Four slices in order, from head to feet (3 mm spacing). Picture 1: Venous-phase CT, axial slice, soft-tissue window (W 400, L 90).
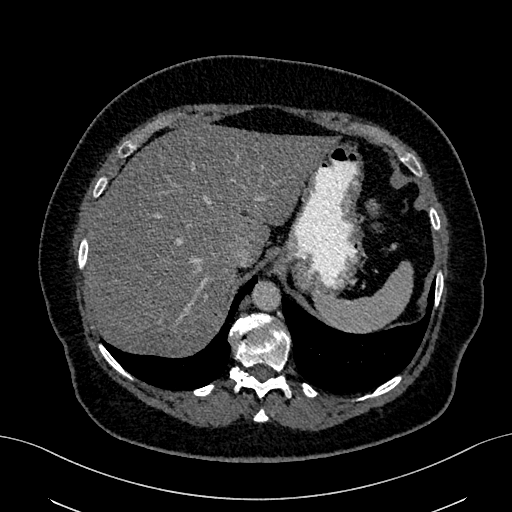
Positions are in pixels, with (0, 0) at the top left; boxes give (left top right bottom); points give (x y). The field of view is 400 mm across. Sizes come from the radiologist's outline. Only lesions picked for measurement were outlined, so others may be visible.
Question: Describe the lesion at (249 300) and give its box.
Answer: Outer part of the lymph node, 1.2 × 0.7 cm; box (240 295 251 308).
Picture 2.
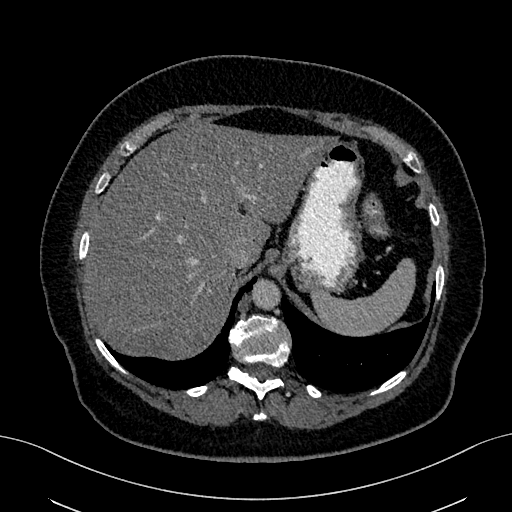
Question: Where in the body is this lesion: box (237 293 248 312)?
Answer: Lymph node, 1.6 × 0.9 cm, mean 20 HU.
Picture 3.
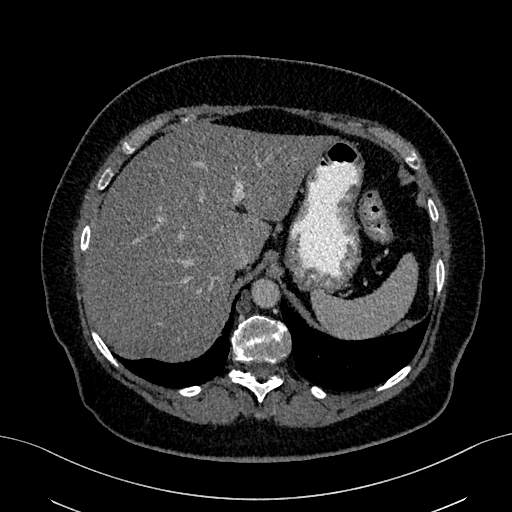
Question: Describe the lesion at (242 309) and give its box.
Answer: Lymph node, 1.9 × 1.1 cm, averaging 0 HU; box (236 290 249 313).
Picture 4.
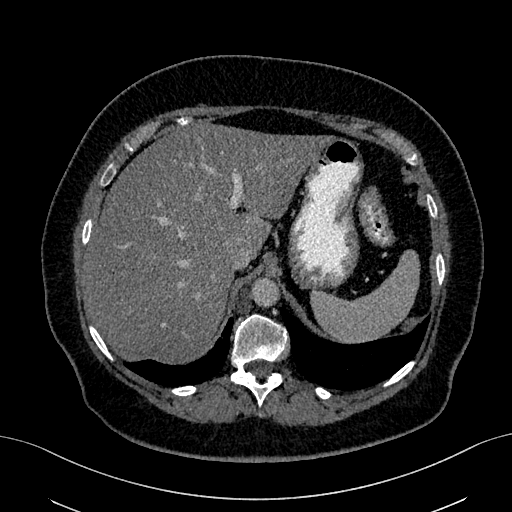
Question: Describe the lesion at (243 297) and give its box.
Answer: Lymph node, 2.1 × 1.4 cm, about 0 HU; box (234 288 250 313).